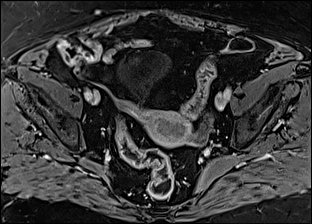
Picture 1: Axial slice of a post-contrast fat-suppressed T1-weighted MRI.
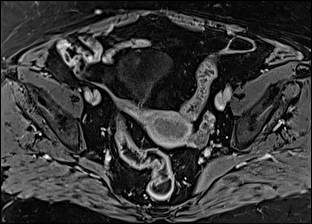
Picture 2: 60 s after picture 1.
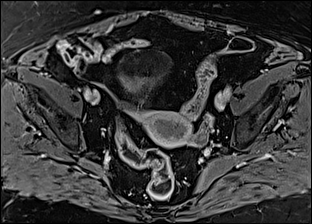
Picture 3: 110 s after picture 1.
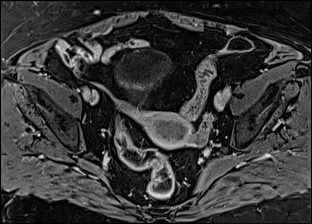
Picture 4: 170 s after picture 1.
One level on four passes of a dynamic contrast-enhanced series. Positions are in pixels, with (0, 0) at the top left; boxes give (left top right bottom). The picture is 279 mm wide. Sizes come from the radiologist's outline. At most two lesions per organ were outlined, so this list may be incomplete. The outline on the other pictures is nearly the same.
- Uterus with the tumor inside it: 4.6 × 3.4 cm; box (143 112 192 149)
Tissue diagnosis of the tumor in the uterus: endometrioid endometrial carcinoma.